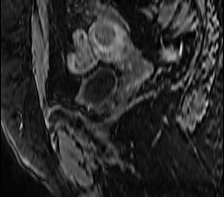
TECHNIQUE: Post-contrast fat-suppressed T1-weighted MRI, sagittal reformat.
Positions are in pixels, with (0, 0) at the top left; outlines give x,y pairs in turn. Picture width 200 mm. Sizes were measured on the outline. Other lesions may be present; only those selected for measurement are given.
FINDINGS: The tumor-bearing uterus is seen (67 × 35 mm); outline (99,20,113,20,121,22,135,53,140,59,146,61,150,68,144,77,137,80,125,80,123,76,126,63,107,62,96,57,89,38,89,29,93,22).
IMPRESSION: Pathology of the tumor in the uterus: endometrioid endometrial carcinoma.